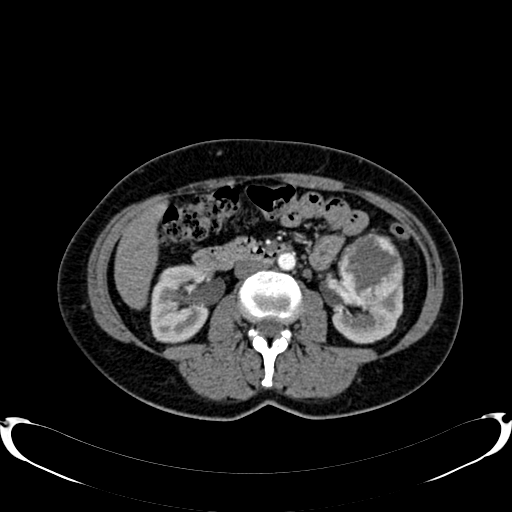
TECHNIQUE: Axial slice of a contrast-enhanced CT, soft-tissue window (W 360, L 60), mean of 3 thin slices.
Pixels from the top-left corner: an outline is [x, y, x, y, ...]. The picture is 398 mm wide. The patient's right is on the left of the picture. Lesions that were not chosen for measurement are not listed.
FINDINGS: The picture shows a tumor in the left kidney, 57 × 50 mm; outline [369, 234, 382, 234, 392, 242, 400, 255, 403, 271, 399, 286, 377, 306, 354, 300, 345, 291, 339, 277, 339, 259, 342, 251].
IMPRESSION: Tissue diagnosis of the tumor in the left kidney: clear cell renal cell carcinoma.